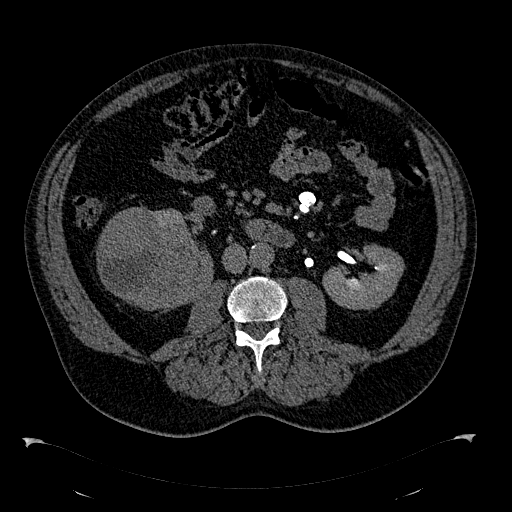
Picture 1: Delayed-phase CT, axial slice, soft-tissue window.
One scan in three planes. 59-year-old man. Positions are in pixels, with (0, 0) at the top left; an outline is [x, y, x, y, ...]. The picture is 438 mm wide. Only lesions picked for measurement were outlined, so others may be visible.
- Right renal mass: 103 mm in long axis; outline [128, 207, 141, 207, 154, 211, 168, 208, 177, 209, 184, 218, 190, 238, 211, 259, 212, 275, 206, 288, 189, 302, 158, 309, 134, 305, 114, 294, 101, 280, 96, 258, 98, 240, 108, 220, 119, 211]
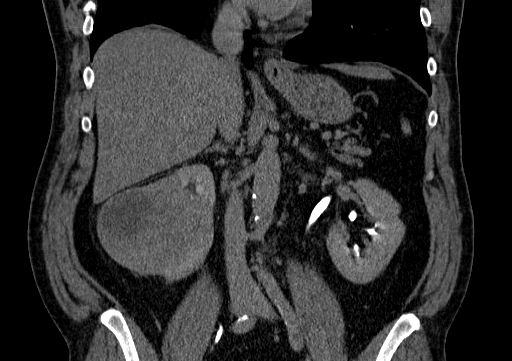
Picture 2: Contrast-enhanced CT (delayed phase), coronal reformat, soft-tissue window (W 450, L 110).
- Right renal mass: 115 × 81 mm; outline [198, 164, 209, 167, 214, 176, 215, 191, 211, 210, 212, 241, 196, 250, 181, 265, 158, 275, 146, 276, 115, 261, 102, 248, 97, 218, 102, 203, 123, 190, 151, 185, 163, 177, 165, 173]
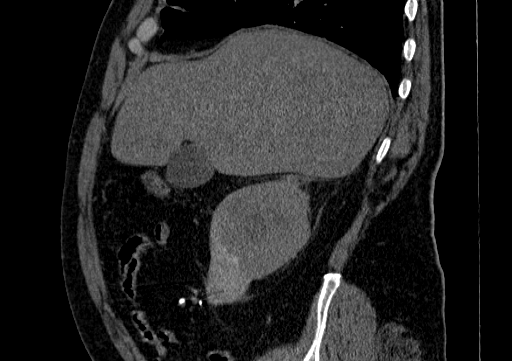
Picture 3: Delayed-phase CT, sagittal reformat, soft-tissue window (W 450, L 110).
- Right renal mass (part 1 of 2): 95 × 80 mm; outline [277, 179, 294, 179, 309, 195, 306, 240, 290, 262, 268, 275, 246, 278, 227, 265, 229, 262, 226, 261, 232, 259, 223, 255, 225, 249, 217, 247, 222, 243, 216, 242, 211, 232, 215, 209, 227, 194, 248, 185]
- Right renal mass (part 2 of 2): 16 × 1 mm; outline [285, 174, 288, 174, 290, 175, 299, 175, 281, 175]
In three dimensions the right renal mass is 104 × 89 × 106 mm (long axis, short axis, height), with a volume near 400 mL.
Pathology of the right renal mass: clear cell renal cell carcinoma.